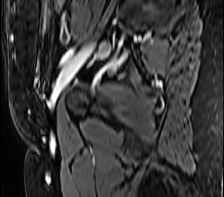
Sagittal reformat of a post-contrast fat-suppressed T1-weighted MRI.
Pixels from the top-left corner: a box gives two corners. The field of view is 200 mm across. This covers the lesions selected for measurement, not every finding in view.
Selected for measurement:
- Left pelvic lymph node: 12 mm in short axis; box x1=92 y1=43 x2=111 y2=59